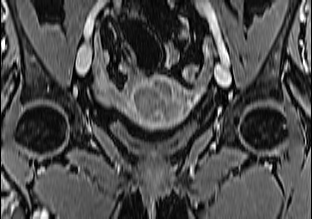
TECHNIQUE: Coronal reformat of a post-contrast fat-suppressed T1-weighted MRI.
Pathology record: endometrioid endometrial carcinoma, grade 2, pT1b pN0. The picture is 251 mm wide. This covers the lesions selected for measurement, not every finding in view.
FINDINGS: The tumor-bearing uterus is seen (55 mm in long axis).